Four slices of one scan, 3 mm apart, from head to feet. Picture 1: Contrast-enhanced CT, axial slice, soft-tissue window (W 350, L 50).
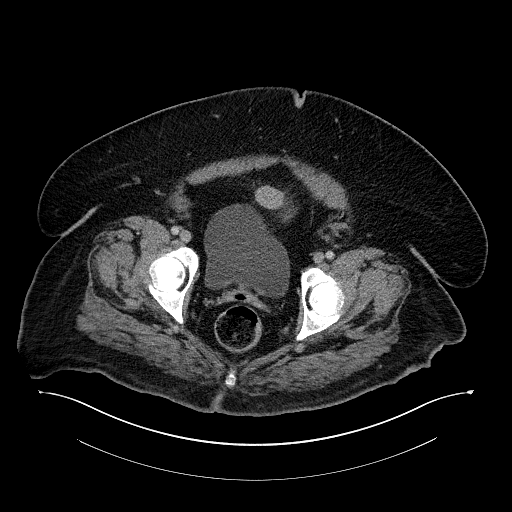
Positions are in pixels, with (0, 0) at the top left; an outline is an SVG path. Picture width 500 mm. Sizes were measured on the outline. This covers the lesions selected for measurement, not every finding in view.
The edge of the uterus is seen (4.6 × 2.3 cm); outline M264 186H270L282 192L295 205V216L293 220L285 222L282 219V212L279 209L277 207L265 208L258 203L256 196V191L258 188Z.
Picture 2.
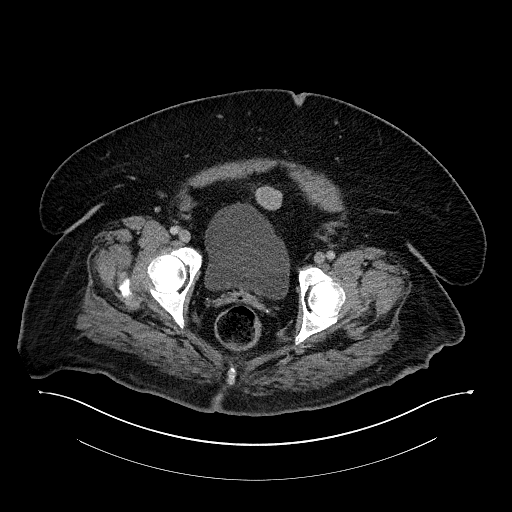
The outer part of the uterus is seen (2.8 × 2.1 cm); outline M266 186L280 191L281 195V206L276 209H268L261 206L256 196V192L259 187Z.
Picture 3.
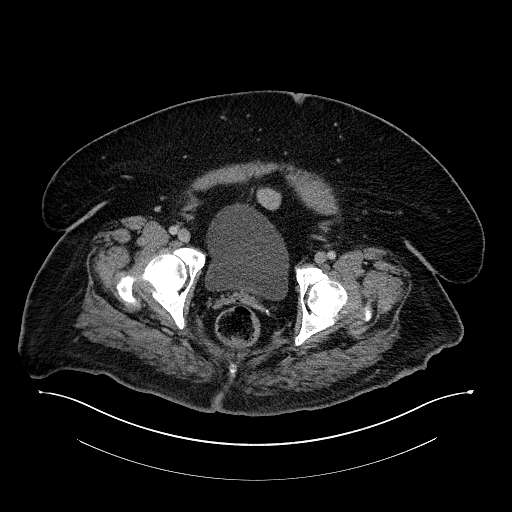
The edge of the uterus is seen (2.4 cm in long axis); outline M263 188H266L277 191L279 195V204L277 207L269 208L260 203L258 199V191Z.
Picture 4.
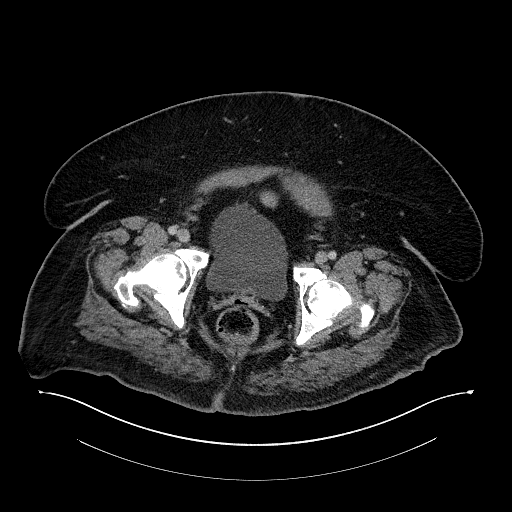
The edge of the uterus is seen (1.9 × 1.5 cm); outline M271 191L276 193L277 202L274 207L268 206L261 201L260 196L262 192Z.